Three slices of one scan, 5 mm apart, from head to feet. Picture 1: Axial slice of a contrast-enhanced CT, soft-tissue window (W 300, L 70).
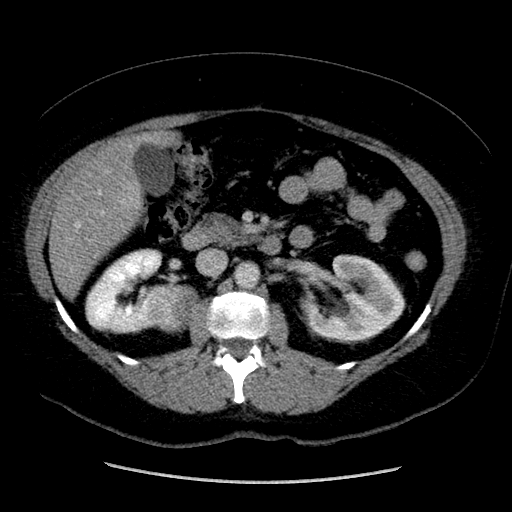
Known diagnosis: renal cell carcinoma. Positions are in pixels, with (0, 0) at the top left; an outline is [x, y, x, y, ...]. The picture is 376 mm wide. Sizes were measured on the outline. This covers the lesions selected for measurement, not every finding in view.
Measured lesions: A lesion in the liver is seen (2.5 × 2.0 cm, about 95 HU); outline [134, 180, 137, 181, 142, 189, 144, 198, 143, 206, 138, 208, 131, 208, 121, 205, 116, 196, 116, 188, 119, 183]. The picture shows a mass in the right kidney, 4.2 × 3.6 cm, averaging 90 HU; outline [163, 283, 186, 285, 197, 296, 198, 306, 196, 313, 190, 322, 177, 329, 168, 330, 152, 324, 143, 312, 143, 301, 146, 295, 154, 287].
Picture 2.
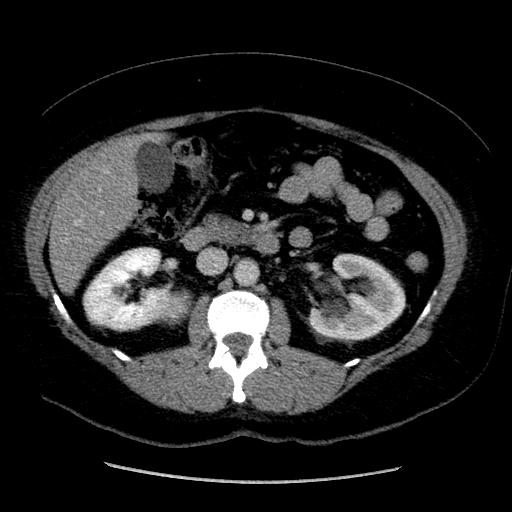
A mass in the right kidney is seen (3.7 × 2.5 cm, mean 100 HU); outline [154, 287, 165, 291, 184, 291, 190, 295, 192, 307, 189, 315, 184, 319, 172, 324, 161, 324, 153, 321, 147, 313, 143, 302, 144, 294, 148, 289].
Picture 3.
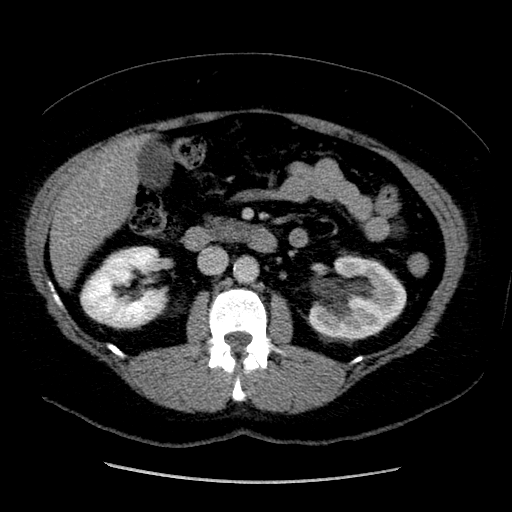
The outer part of the mass in the right kidney is seen (3.2 cm in long axis); outline [168, 287, 183, 292, 187, 297, 188, 307, 182, 315, 165, 319, 157, 317, 148, 309, 146, 297, 154, 288].